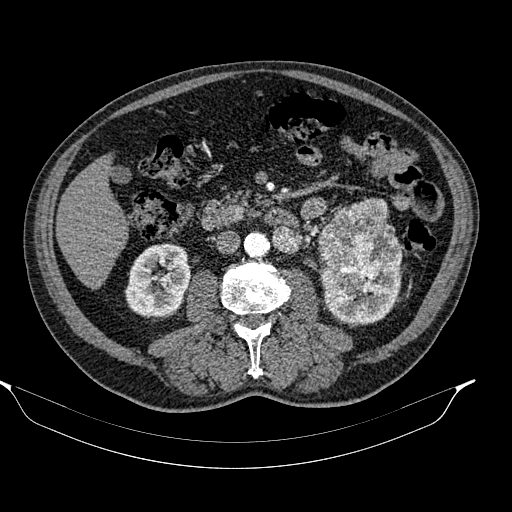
Picture 1: Contrast-enhanced CT (arterial phase), axial slice, soft-tissue window (W 400, L 40).
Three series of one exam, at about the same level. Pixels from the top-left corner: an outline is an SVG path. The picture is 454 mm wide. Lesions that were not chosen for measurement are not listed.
Selected for measurement: The picture shows a left renal mass, 7.8 cm in long axis, averaging 90 HU; outline M371 197L382 199L387 209L383 226L394 237L401 252L398 265L391 271L374 278L330 270L324 265L319 251L321 230L331 219L355 202Z.
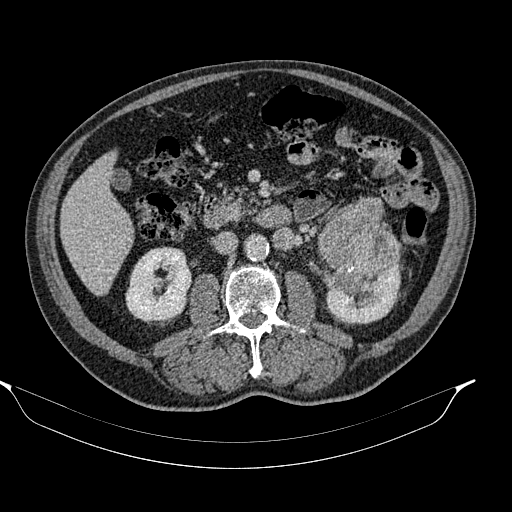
Picture 2: Venous-phase CT, axial slice, soft-tissue window (W 400, L 40).
Retroperitoneal lymph node: 2.2 × 1.9 cm, mean 75 HU; outline M281 227H286L291 229L295 237L293 246L288 250L278 249L274 243V235L276 230Z. The picture shows a left renal mass, 9.0 × 7.5 cm, mean 65 HU; outline M365 197H378L383 204L382 218L399 244V261L394 269L365 275L360 288L348 293L338 287L334 271L320 253L318 239L326 224L341 209Z.
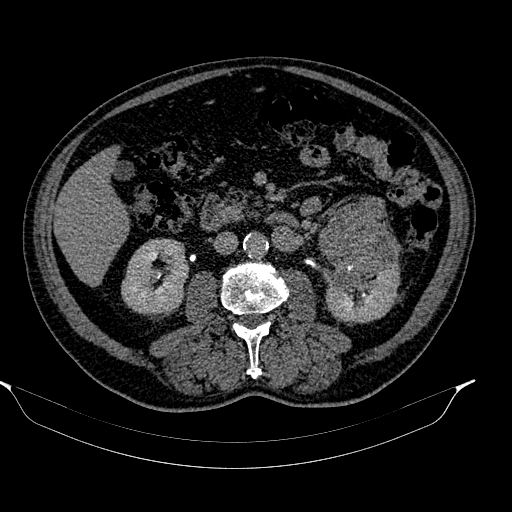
Picture 3: Axial slice of a contrast-enhanced CT, soft-tissue window (W 400, L 90).
The picture shows a retroperitoneal lymph node, 2.6 × 1.9 cm, mean 65 HU; outline M278 226H283L289 228L296 241V246L294 249L290 251H284L276 248L272 241V232L274 228Z. Left renal mass: 8.8 × 7.0 cm, averaging 50 HU; outline M375 196L385 205L397 254L366 288L348 291L336 279L331 265L323 253L322 232L327 222L338 211L364 197Z.
The left renal mass measures 90 HU on picture 1 (arterial phase), 65 HU on picture 2 (venous phase) and 50 HU on picture 3.
The left renal mass proved to be renal cell carcinoma of the clear cell type.